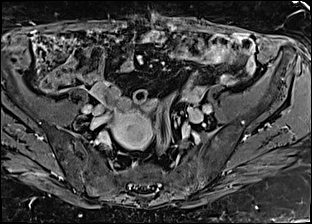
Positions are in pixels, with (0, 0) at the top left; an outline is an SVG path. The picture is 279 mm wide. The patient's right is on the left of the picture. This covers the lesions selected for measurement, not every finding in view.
The uterus is seen (39 × 34 mm); outline M131 110H137L147 116L152 125L153 132L150 140L144 148L131 149L117 142L112 130L113 121L116 115Z.
Axial slice of a post-contrast fat-suppressed T1-weighted MRI.